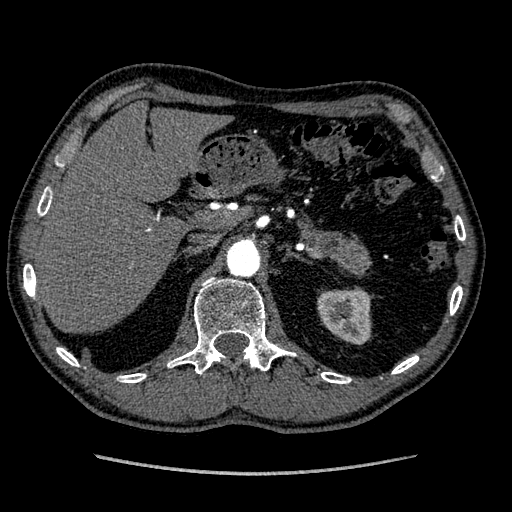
CT, axial slice, soft-tissue window (W 450, L 110).
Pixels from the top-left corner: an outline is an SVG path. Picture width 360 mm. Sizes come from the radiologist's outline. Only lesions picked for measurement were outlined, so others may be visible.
[{"finding": "region outlined for the tumor in the pancreas", "details": "6.3 cm in long axis", "outline": "M304 213L312 224L320 230L336 231L358 239L367 248L370 255L368 269L361 274L353 273L338 265L317 246L304 241L296 221L298 214Z"}]